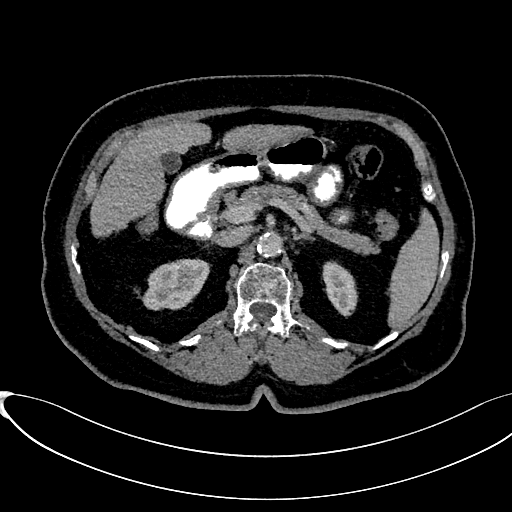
Picture 1: Venous-phase CT, axial slice, soft-tissue window (W 300, L 70).
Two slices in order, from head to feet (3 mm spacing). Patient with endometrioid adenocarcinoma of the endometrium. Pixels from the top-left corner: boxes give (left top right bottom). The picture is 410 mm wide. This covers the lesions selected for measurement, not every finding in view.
Selected for measurement: The picture shows a perihepatic lymph node, 0.9 cm in short axis; box (224 190 236 204).
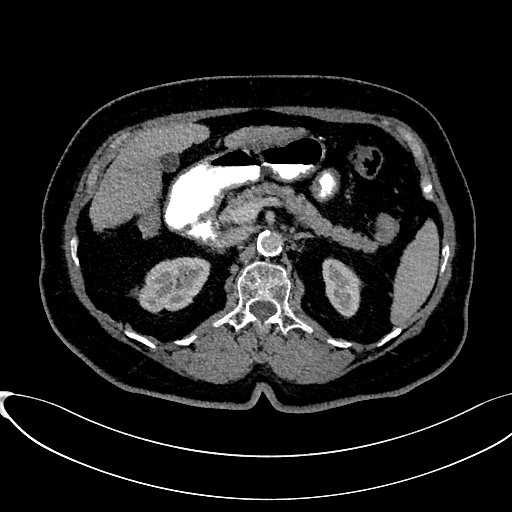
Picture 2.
The picture shows the edge of the perihepatic lymph node, 0.7 × 0.6 cm; box (227 192 233 198).